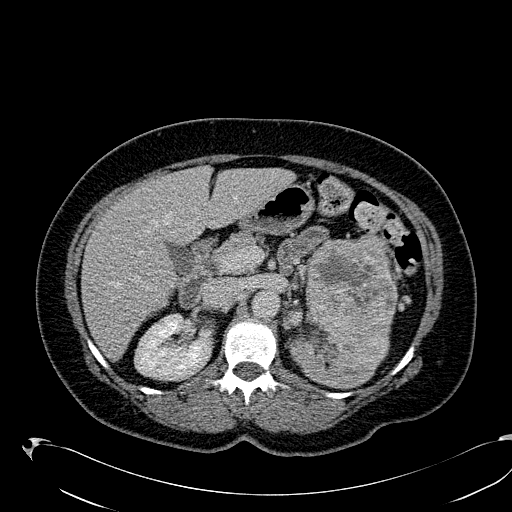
Picture 1: Axial slice of a CT, soft-tissue window (W 360, L 60).
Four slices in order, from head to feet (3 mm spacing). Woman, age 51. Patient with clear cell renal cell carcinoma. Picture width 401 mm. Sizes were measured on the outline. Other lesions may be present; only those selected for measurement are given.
- Mass in the left kidney: 10.9 × 7.2 cm, mean 85 HU
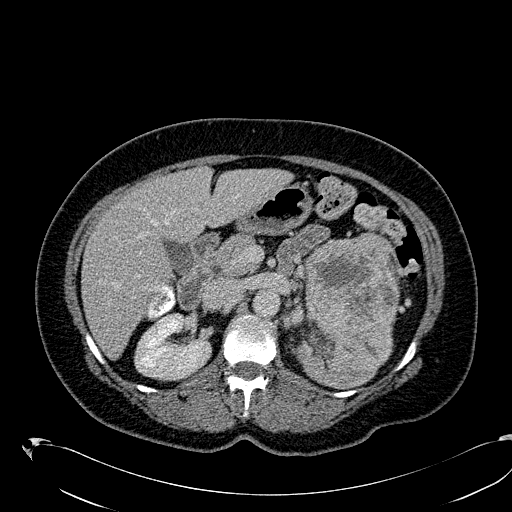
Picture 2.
- Mass in the left kidney: 11.4 × 7.5 cm, averaging 80 HU
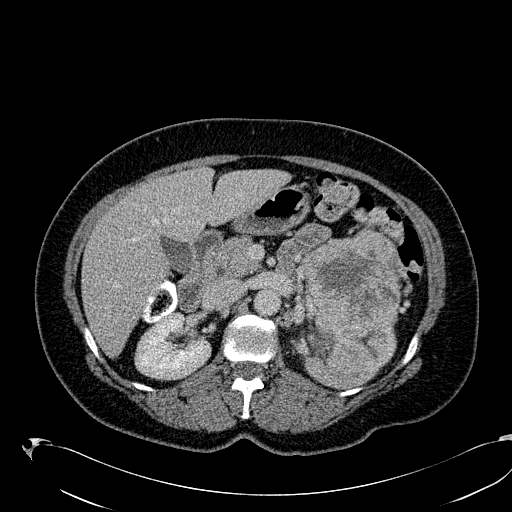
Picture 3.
- Mass in the left kidney: 12.0 × 7.7 cm, about 80 HU
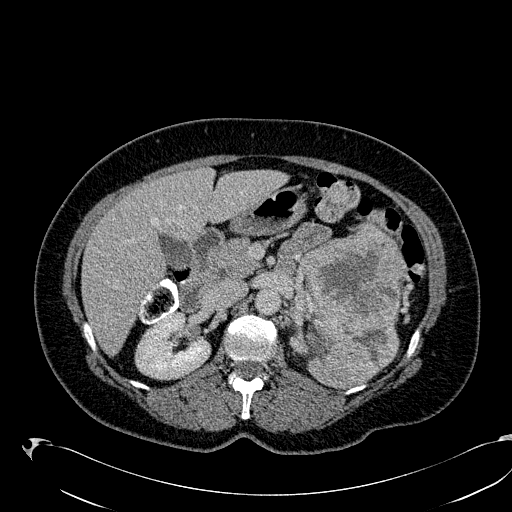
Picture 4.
- Tumor thrombus in the left renal vein: 5.9 × 1.6 cm, averaging 105 HU
- Mass in the left kidney: 12.7 × 8.1 cm, about 75 HU